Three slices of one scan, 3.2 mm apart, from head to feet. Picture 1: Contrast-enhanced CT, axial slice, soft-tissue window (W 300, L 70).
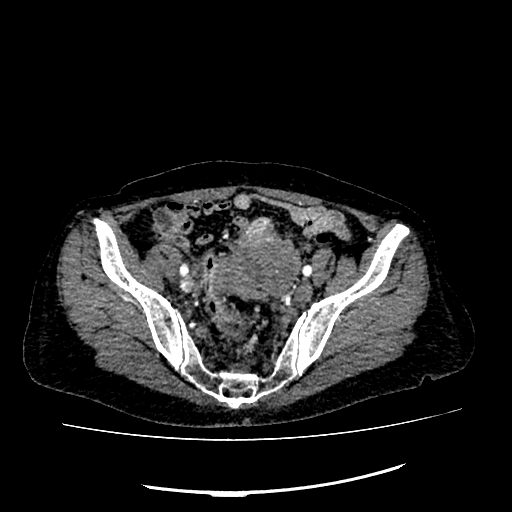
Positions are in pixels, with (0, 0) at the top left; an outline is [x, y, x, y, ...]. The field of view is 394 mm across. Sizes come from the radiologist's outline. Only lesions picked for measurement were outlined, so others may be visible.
[{"finding": "pelvic mass", "details": "7.3 cm in long axis, about 55 HU", "outline": "[276, 234, 291, 243, 302, 257, 299, 277, 283, 297, 250, 299, 213, 287, 214, 275, 224, 255, 257, 236]"}]
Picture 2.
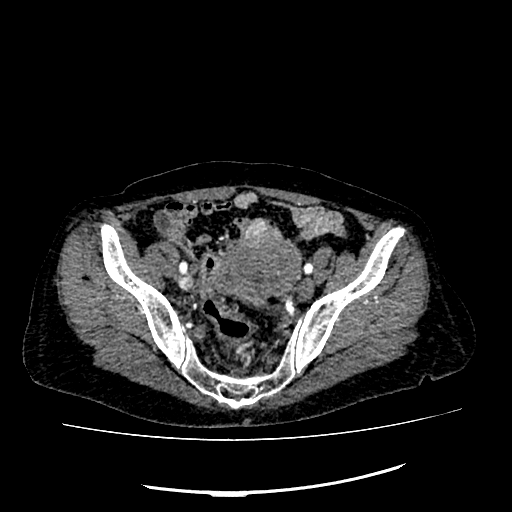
[{"finding": "pelvic mass", "details": "7.1 × 5.2 cm, about 55 HU", "outline": "[280, 237, 292, 241, 297, 247, 300, 270, 293, 289, 287, 296, 271, 296, 264, 302, 250, 303, 224, 295, 215, 288, 214, 275, 226, 252, 243, 239, 257, 241]"}]
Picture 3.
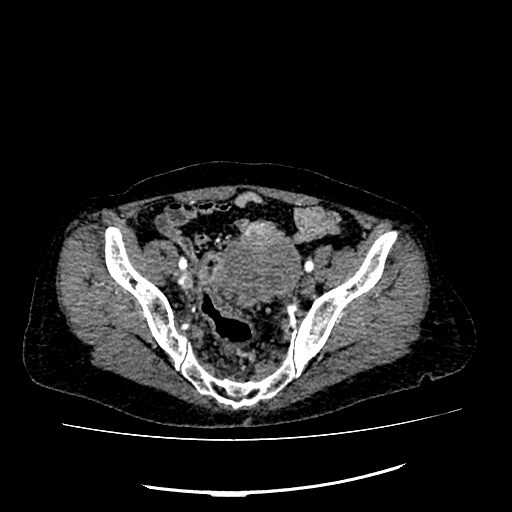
[{"finding": "pelvic mass", "details": "6.8 cm in long axis, mean 55 HU", "outline": "[273, 236, 283, 236, 292, 241, 299, 255, 300, 274, 290, 295, 248, 304, 219, 291, 217, 283, 219, 265, 231, 245, 243, 240, 261, 240]"}]